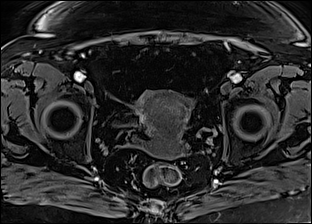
Picture 1: Post-contrast fat-suppressed T1-weighted MRI, axial slice.
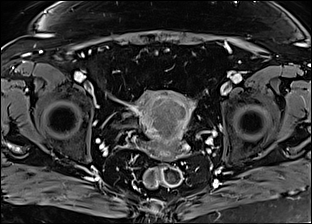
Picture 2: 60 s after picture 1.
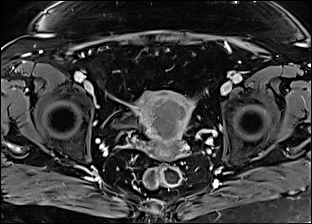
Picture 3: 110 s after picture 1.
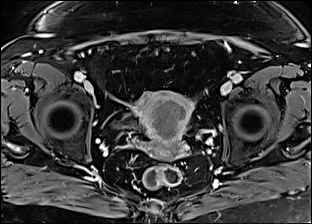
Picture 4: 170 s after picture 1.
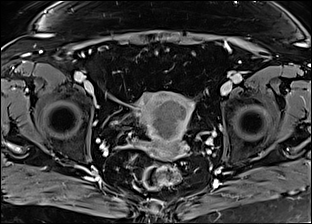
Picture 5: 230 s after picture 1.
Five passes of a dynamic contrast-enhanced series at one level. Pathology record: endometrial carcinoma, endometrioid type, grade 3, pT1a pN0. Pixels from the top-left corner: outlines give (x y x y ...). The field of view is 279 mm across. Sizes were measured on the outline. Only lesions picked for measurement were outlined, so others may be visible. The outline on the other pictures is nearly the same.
FINDINGS: A uterine tumor is seen (39 × 32 mm); outline (166 98 174 99 183 104 186 109 185 119 178 122 178 133 176 137 168 141 162 139 155 133 152 127 151 111 155 104).
Signal of the uterine tumor, relative to picture 1: 1.7× on picture 2, 1.7× on picture 3, 1.7× on picture 4 and 1.7× on picture 5.